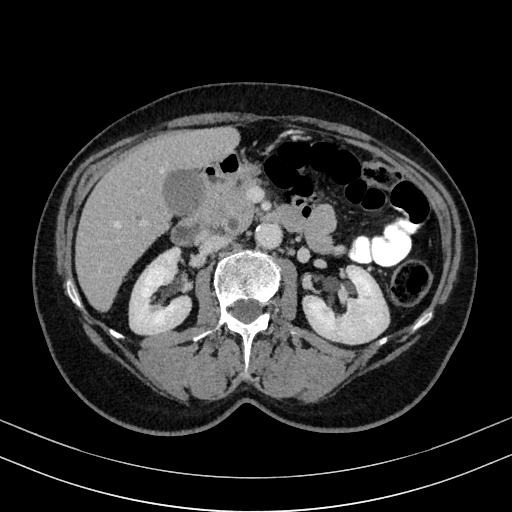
Venous-phase CT, axial slice, soft-tissue window (W 350, L 50).
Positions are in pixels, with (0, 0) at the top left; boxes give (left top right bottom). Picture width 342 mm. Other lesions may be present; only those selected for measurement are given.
- Outer part of the pancreatic head mass: 8 × 5 mm; box (217 204 225 213)